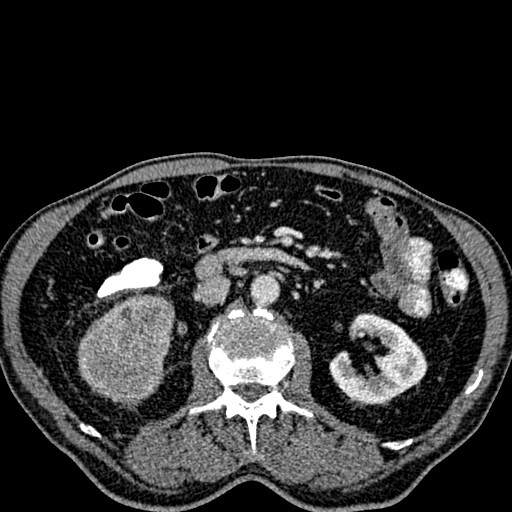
Axial slice of a contrast-enhanced CT (venous phase), soft-tissue window (W 360, L 60).
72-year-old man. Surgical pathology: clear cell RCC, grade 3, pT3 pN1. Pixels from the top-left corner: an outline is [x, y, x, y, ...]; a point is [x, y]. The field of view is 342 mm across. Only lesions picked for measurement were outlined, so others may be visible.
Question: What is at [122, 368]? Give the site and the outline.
Answer: Outlined region in the right kidney, 78 × 60 mm; outline [131, 296, 162, 298, 172, 308, 173, 321, 160, 379, 154, 390, 144, 398, 131, 402, 114, 400, 95, 391, 83, 380, 78, 364, 78, 351, 88, 328, 99, 316].